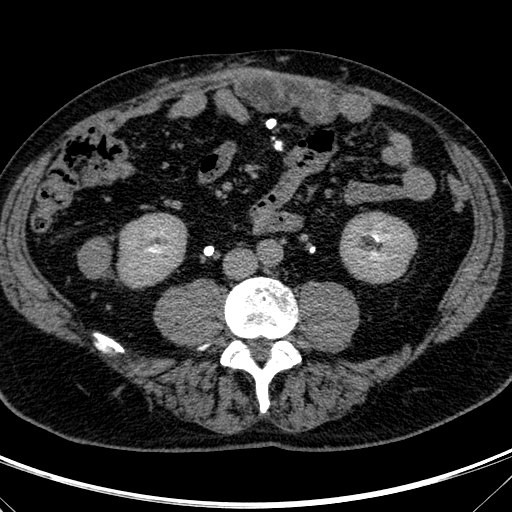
Picture 1: Delayed-phase CT, axial slice, soft-tissue window (W 360, L 60).
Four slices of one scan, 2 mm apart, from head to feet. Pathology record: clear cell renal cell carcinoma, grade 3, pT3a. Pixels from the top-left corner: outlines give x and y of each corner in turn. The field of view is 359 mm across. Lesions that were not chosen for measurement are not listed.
Tumor in the right kidney: 31 × 24 mm; <outline>102 236 108 239 111 247 111 261 100 277 91 278 86 276 80 268 78 253 85 242 94 237</outline>.
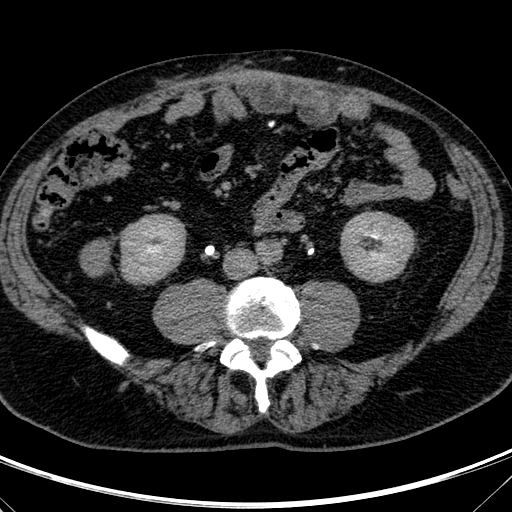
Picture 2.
Tumor in the right kidney: 29 × 21 mm; <outline>97 239 106 239 108 241 110 252 107 268 102 275 92 277 82 269 80 263 81 251 83 246 90 241</outline>.
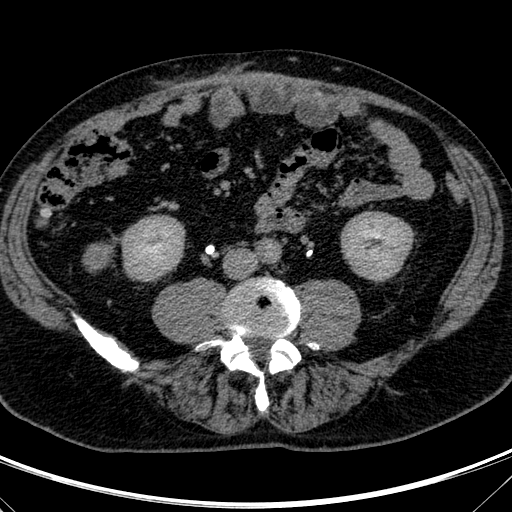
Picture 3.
Tumor in the right kidney: 24 × 18 mm; <outline>105 242 109 250 109 256 106 264 96 272 87 271 82 263 84 251 92 243</outline>.
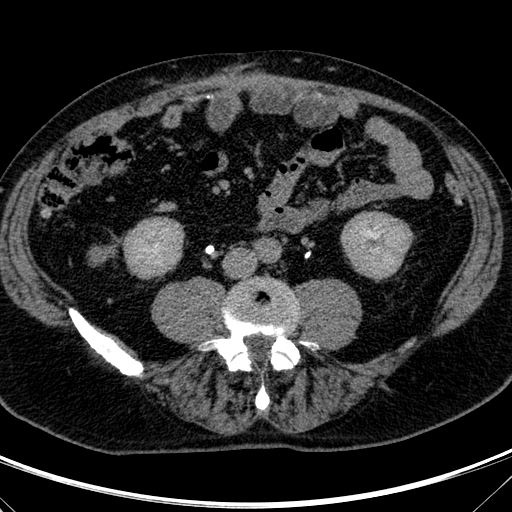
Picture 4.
Outer part of the tumor in the right kidney: 18 mm in long axis; <outline>95 245 104 245 108 251 107 258 100 265 94 267 88 266 87 263 87 253 89 249</outline>.